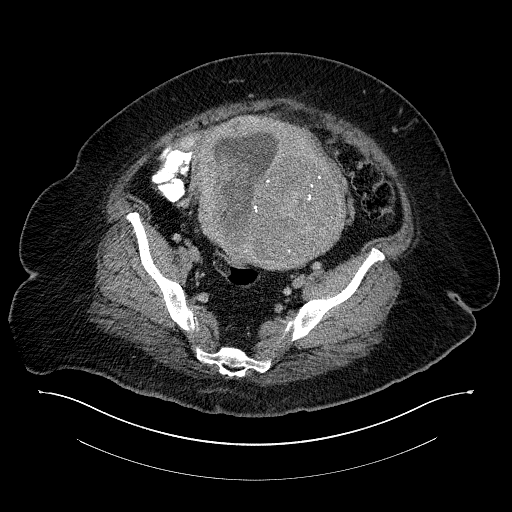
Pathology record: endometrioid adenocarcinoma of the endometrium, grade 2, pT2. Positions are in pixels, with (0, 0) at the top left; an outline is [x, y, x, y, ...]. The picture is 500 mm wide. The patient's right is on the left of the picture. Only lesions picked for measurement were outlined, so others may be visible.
FINDINGS: The uterus with the tumor inside it is seen (165 mm in long axis, about 65 HU); outline [243, 115, 270, 118, 304, 131, 320, 145, 338, 172, 344, 191, 343, 228, 330, 249, 294, 269, 278, 270, 256, 266, 250, 262, 235, 264, 223, 249, 205, 236, 199, 223, 199, 175, 204, 139, 216, 125].
Contrast-enhanced CT, axial slice, soft-tissue window (W 350, L 50).